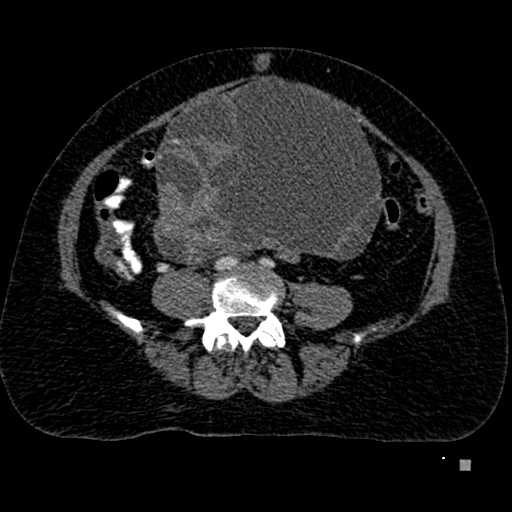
Picture 1: Axial slice of a contrast-enhanced CT (venous phase), soft-tissue window (W 450, L 110).
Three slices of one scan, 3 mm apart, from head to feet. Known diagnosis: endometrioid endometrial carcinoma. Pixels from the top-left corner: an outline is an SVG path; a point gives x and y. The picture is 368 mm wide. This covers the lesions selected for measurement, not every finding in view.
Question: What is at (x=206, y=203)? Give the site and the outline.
Answer: Tumor-bearing uterus, 16.9 cm in long axis, averaging 25 HU; outline M265 80L306 89L335 106L354 120L375 159L381 198L378 217L367 244L356 256L347 260H339L295 248H275L233 252L195 262H182L168 257L157 247L153 235L158 204L156 165L168 129L185 110L212 96L248 82Z.
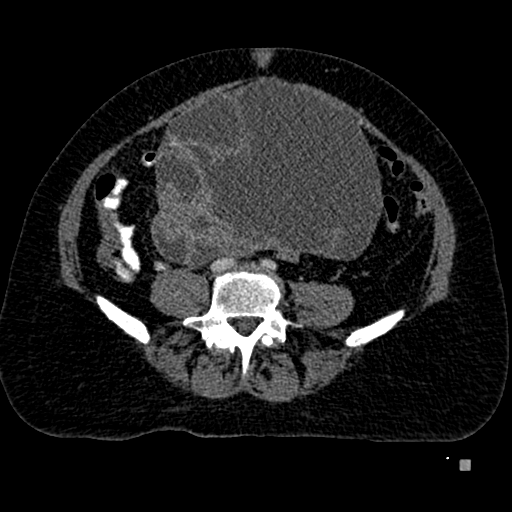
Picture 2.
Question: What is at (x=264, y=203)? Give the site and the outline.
Answer: Tumor-bearing uterus, 17.1 × 14.3 cm, averaging 25 HU; outline M267 81L306 90L341 110L355 123L375 160L382 203L371 236L365 249L358 256L349 260H338L296 248H275L232 254L201 262L182 263L165 257L155 248L151 232L157 205L156 165L159 150L174 119L186 109L209 97L245 84Z.
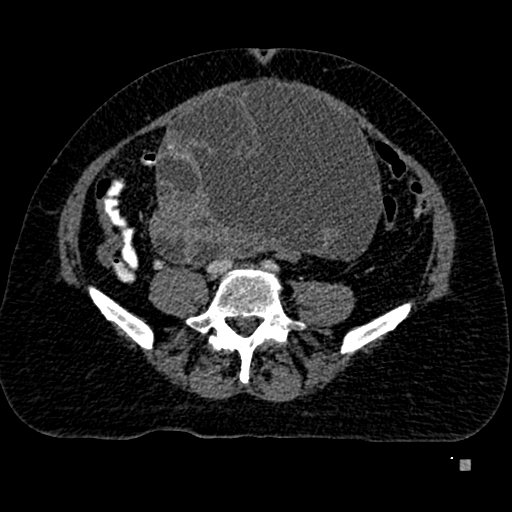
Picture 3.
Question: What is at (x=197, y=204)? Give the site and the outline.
Answer: Tumor-bearing uterus, 17.2 × 14.4 cm, mean 25 HU; outline M269 82L288 85L306 91L341 111L355 123L367 141L376 163L383 204L367 246L357 257L344 261L296 248H284L198 263H180L165 258L153 249L149 238V225L157 200L156 165L159 149L173 119L181 111L202 100L250 84Z.